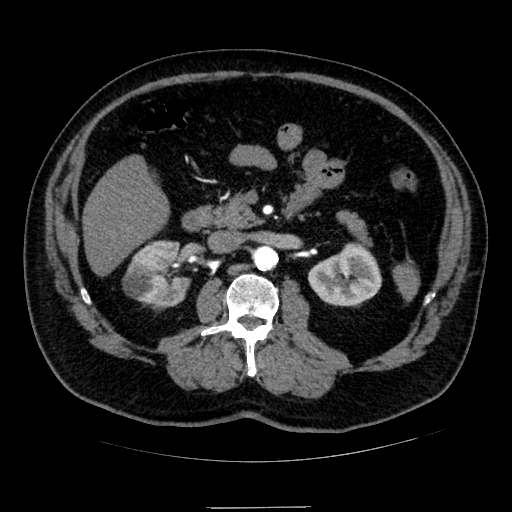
Arterial-phase CT, axial slice, soft-tissue window (W 360, L 60).
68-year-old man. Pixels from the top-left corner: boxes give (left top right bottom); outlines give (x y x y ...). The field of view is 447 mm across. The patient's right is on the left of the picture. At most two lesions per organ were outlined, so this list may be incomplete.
[{"finding": "mass in the right kidney", "details": "27 × 24 mm", "outline": "(131 271 144 271 150 277 151 280 149 288 139 296 127 295 124 293 122 288 123 278 126 273)"}, {"finding": "edge of the region outlined for the tumor in the right kidney", "box": "(153 275 164 284)"}]